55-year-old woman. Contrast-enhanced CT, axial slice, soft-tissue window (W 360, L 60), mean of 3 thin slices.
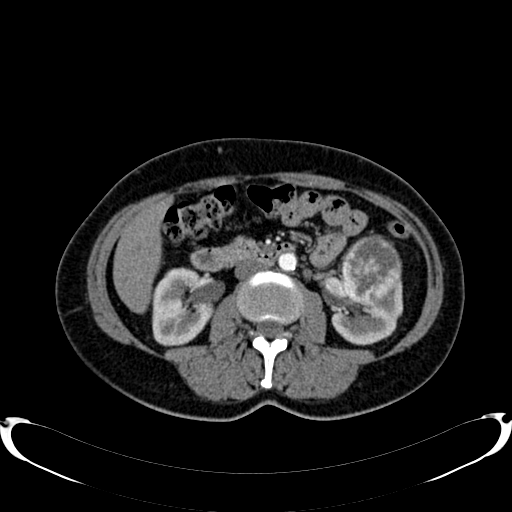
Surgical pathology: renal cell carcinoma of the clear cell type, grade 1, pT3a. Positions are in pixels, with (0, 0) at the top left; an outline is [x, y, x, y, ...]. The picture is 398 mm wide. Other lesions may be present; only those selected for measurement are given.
- Left renal mass: 54 mm in long axis; outline [370, 235, 379, 235, 393, 245, 398, 254, 400, 268, 397, 283, 374, 303, 355, 300, 346, 288, 340, 271, 346, 251, 360, 238]